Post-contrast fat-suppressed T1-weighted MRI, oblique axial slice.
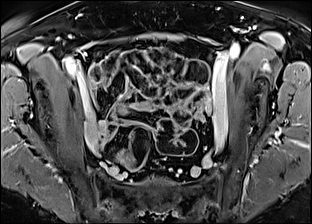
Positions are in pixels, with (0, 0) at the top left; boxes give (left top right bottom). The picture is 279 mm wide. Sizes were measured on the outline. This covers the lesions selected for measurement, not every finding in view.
[{"finding": "outer part of the uterus", "details": "1.2 × 0.7 cm", "box": "(117 106 129 115)"}]